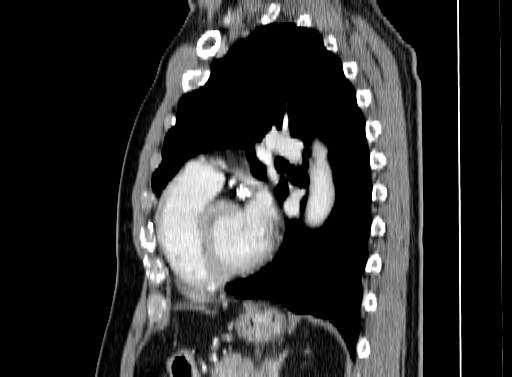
TECHNIQUE: CT, sagittal reformat, soft-tissue window.
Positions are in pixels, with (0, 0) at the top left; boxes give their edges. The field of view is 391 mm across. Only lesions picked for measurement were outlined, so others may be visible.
FINDINGS:
1. The picture shows a part of the mass in the pancreas (part 1 of 2), box (left=228, top=353, right=242, bottom=356).
2. The picture shows a part of the mass in the pancreas at the edge of the picture (part 2 of 2), box (left=229, top=361, right=270, bottom=376).